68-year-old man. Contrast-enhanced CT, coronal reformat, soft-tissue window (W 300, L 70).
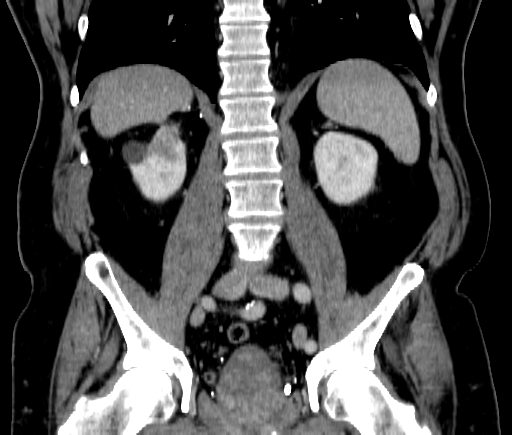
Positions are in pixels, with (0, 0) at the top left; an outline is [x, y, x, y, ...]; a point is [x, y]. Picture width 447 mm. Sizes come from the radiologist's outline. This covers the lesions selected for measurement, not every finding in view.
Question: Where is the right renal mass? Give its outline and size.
Answer: Outline [128, 140, 141, 140, 148, 149, 148, 156, 139, 165, 130, 165, 123, 159, 121, 152, 124, 144], 25 × 22 mm, mean 15 HU.
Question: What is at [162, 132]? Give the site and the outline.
Answer: Region outlined for the mass in the right kidney; outline [161, 126, 167, 126, 172, 129, 173, 132, 172, 142, 168, 148, 159, 148, 155, 144, 156, 132].
The mass in the right kidney proved to be renal cell carcinoma of the clear cell type.